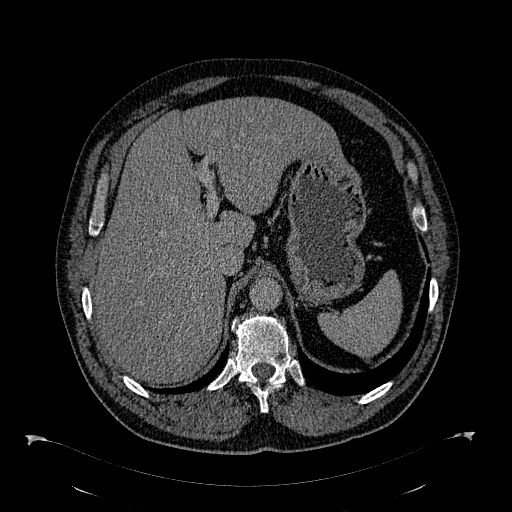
Contrast-enhanced CT, axial slice, soft-tissue window (W 450, L 110).
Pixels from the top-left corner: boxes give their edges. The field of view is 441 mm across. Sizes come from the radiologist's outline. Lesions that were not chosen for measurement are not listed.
A lesion in the spine is seen (11 × 8 mm, averaging 0 HU); box (left=277, top=352, right=285, bottom=363).